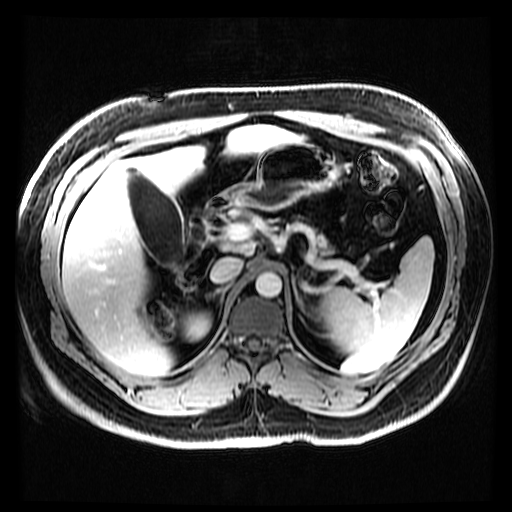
Axial slice of a post-contrast fat-suppressed T1-weighted MRI.
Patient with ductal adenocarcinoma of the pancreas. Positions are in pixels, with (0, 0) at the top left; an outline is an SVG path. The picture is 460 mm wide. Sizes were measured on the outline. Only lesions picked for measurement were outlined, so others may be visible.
Retroperitoneal lymph node: 13 mm in short axis; outline M253 241L256 244L255 250L249 255L225 252L217 249V245L221 243Z.